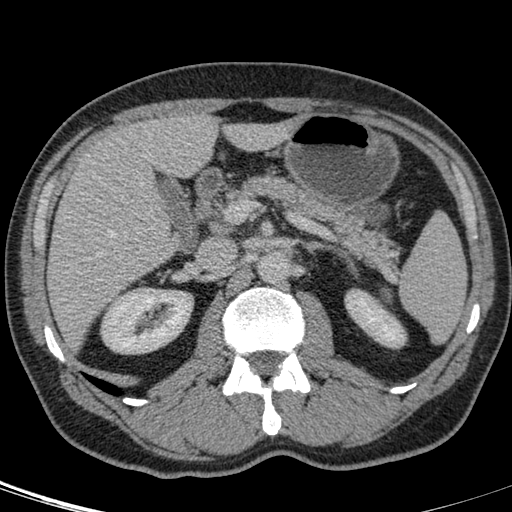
Picture 1: Axial slice of a contrast-enhanced CT (venous phase), soft-tissue window (W 400, L 40), mean of 5 thin slices.
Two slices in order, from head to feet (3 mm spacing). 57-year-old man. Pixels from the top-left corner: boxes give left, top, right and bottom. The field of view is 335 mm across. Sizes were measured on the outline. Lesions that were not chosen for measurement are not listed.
FINDINGS: The picture shows the edge of the pancreatic head mass, 12 mm in long axis; <box>225 189 243 202</box>.
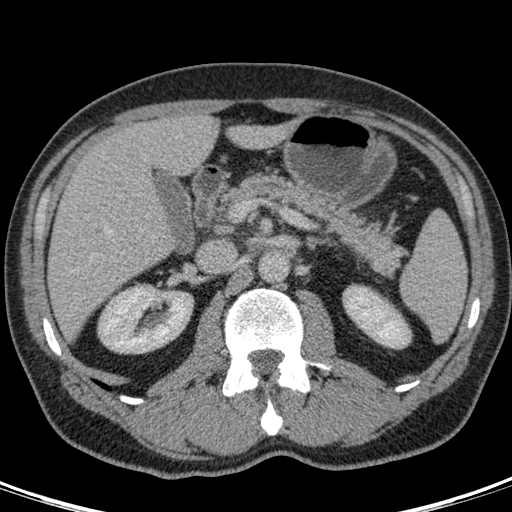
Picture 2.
FINDINGS: The edge of the pancreatic head mass is seen (17 × 12 mm); <box>222 187 246 204</box>.